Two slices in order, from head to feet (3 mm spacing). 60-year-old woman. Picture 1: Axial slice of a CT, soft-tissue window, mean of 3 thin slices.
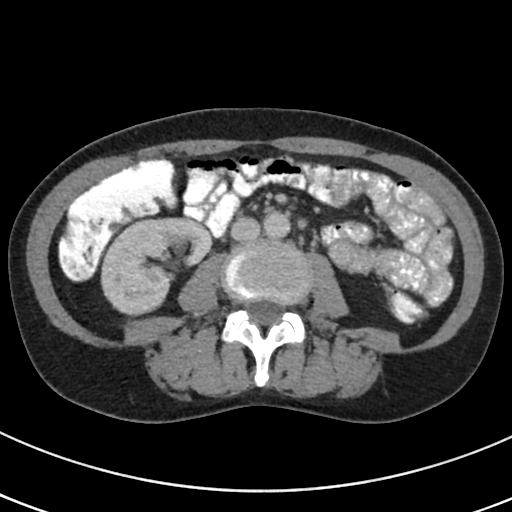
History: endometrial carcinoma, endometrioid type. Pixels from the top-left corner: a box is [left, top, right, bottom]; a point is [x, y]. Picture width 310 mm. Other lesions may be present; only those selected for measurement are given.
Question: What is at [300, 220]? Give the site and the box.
Answer: Retroperitoneal lymph node, 6 mm in short axis; box [297, 218, 306, 228].
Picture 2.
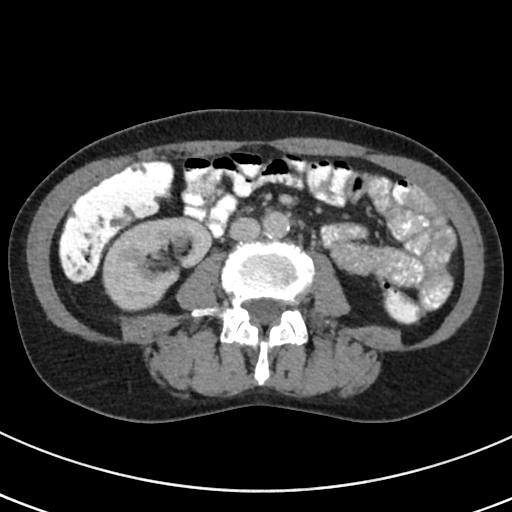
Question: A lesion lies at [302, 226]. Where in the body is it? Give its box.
Answer: Outer part of the retroperitoneal lymph node, 3 mm in short axis; box [298, 220, 304, 228].